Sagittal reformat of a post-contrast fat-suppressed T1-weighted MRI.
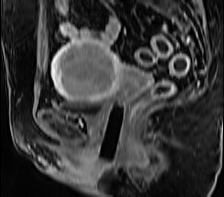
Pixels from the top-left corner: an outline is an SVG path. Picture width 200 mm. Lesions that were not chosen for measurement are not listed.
The uterus with the tumor inside it is seen (6.6 × 6.2 cm); outline M98 38L115 53L122 66L118 72L120 78L117 84L120 86L115 93L99 102H72L58 93L52 79L51 64L57 51L70 40Z.
Pathology of the tumor in the uterus: endometrioid adenocarcinoma of the endometrium.